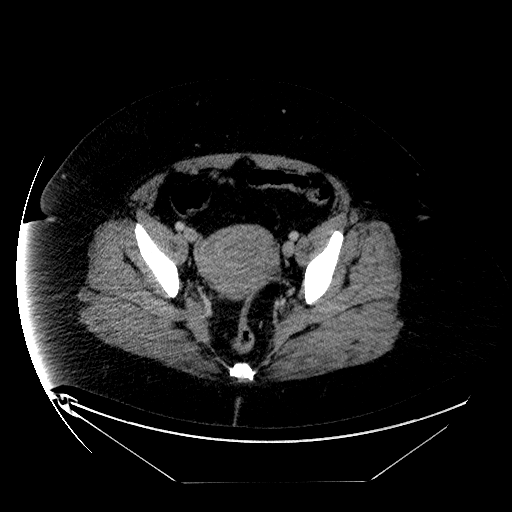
Picture 1: Axial slice of a contrast-enhanced CT, soft-tissue window (W 300, L 70).
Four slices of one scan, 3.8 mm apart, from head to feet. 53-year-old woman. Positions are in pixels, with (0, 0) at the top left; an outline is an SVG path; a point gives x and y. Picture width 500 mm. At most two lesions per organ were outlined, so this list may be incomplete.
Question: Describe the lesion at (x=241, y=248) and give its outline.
Answer: Uterine tumor, 4.9 cm in long axis, mean 60 HU; outline M231 231H254L259 233L266 242L267 252L265 259L258 270L249 277L239 278L233 276L225 266L219 254L218 247L221 238Z.
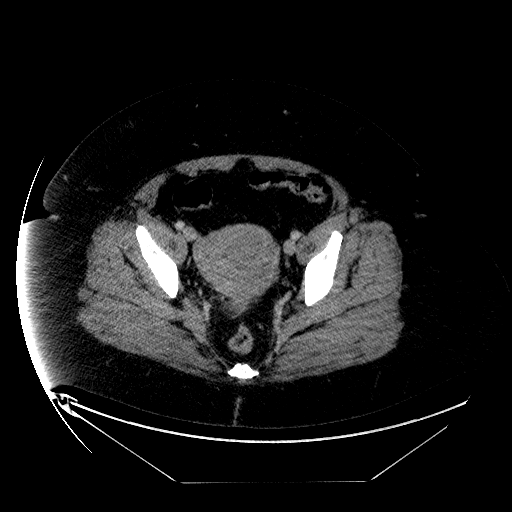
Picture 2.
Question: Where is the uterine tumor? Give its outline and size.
Answer: Outline M240 231L253 232L267 239L270 253L257 276L247 280L235 277L224 264L217 246L219 238L227 234Z, 5.3 × 4.8 cm, mean 55 HU.
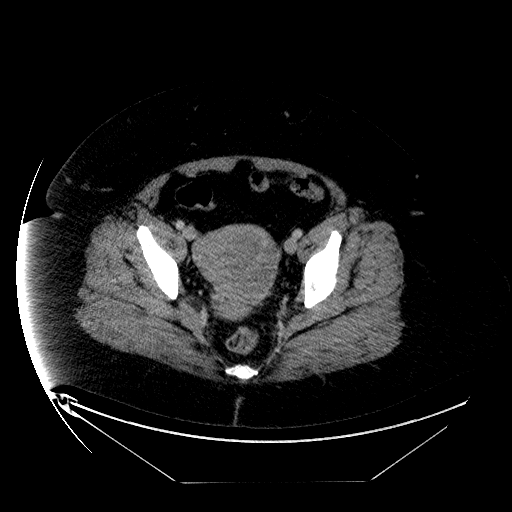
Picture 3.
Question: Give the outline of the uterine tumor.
Answer: Outline M231 230L252 232L260 235L265 243L266 254L262 269L252 283L246 285L237 284L227 278L218 262V239Z, 5.6 × 5.0 cm, about 55 HU.
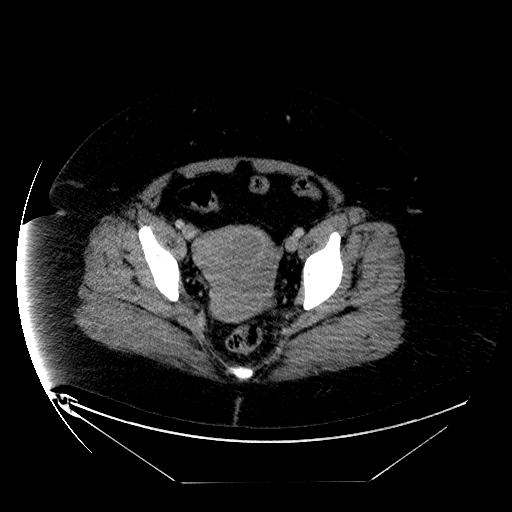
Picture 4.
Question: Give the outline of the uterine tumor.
Answer: Outline M237 232L251 233L259 237L262 243V252L257 265L250 276L243 281H235L230 277L220 252V243L222 239Z, 5.0 × 4.2 cm, about 55 HU.
Pathology of the uterine tumor: endometrial carcinoma, endometrioid type.